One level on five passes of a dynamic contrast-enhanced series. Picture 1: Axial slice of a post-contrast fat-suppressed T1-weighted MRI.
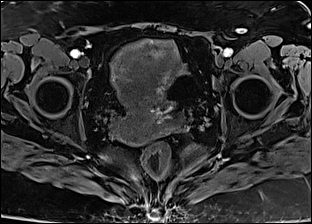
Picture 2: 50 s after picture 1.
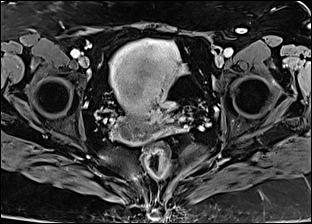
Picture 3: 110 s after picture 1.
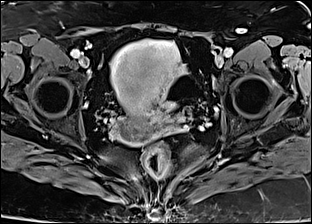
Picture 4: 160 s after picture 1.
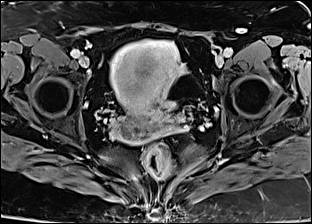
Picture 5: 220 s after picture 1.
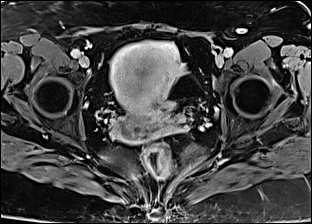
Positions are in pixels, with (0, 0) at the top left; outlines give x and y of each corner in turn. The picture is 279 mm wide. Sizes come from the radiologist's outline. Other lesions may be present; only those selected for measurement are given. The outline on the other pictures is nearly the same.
The picture shows the uterus with the tumor inside it, 75 mm in long axis; <outline>171 41 178 49 180 68 166 99 157 111 148 116 139 117 129 113 116 98 110 81 109 67 113 54 123 46 135 42</outline>.
Signal of the uterus with the tumor inside it, relative to picture 1: 2.2× on picture 2, 2.3× on picture 3, 2.2× on picture 4 and 2.2× on picture 5.
The tumor in the uterus proved to be endometrioid adenocarcinoma of the endometrium.